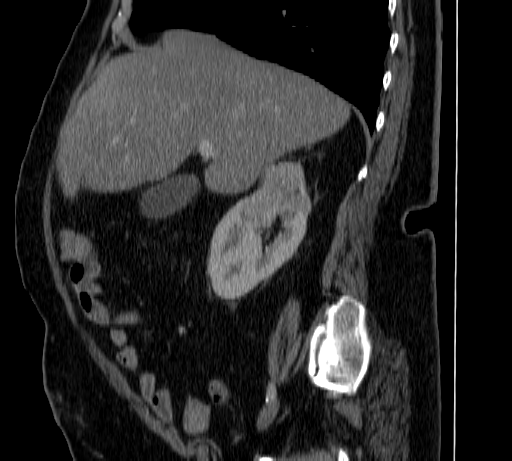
Contrast-enhanced CT, sagittal reformat, soft-tissue window (W 450, L 110).
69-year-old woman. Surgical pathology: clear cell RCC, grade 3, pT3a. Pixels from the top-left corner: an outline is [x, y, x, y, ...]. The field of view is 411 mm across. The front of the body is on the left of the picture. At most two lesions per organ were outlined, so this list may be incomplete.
Right renal mass: 54 mm in long axis, about 85 HU; outline [278, 162, 299, 162, 310, 208, 308, 214, 293, 226, 282, 226, 280, 217, 270, 222, 261, 195, 264, 169].